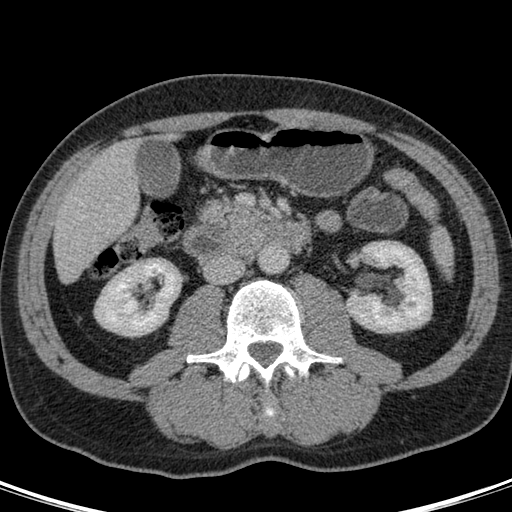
Picture 1: Axial slice of a contrast-enhanced CT (venous phase), soft-tissue window, mean of 5 thin slices.
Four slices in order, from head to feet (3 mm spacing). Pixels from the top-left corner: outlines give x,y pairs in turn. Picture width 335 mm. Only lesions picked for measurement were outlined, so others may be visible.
FINDINGS: A tumor in the head of the pancreas is seen (48 × 32 mm); outline (208,204,240,204,265,214,270,227,260,248,251,253,240,254,227,247,220,230,200,221,199,212).
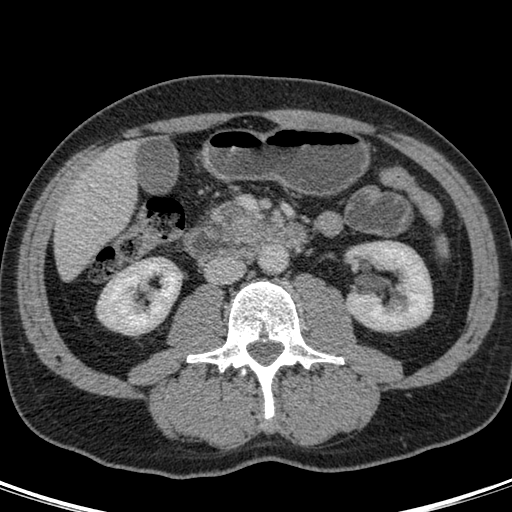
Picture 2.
FINDINGS: A tumor in the head of the pancreas is seen (40 × 26 mm); outline (224,203,238,203,248,207,263,229,261,244,254,250,245,252,234,250,226,231,211,218,211,209).
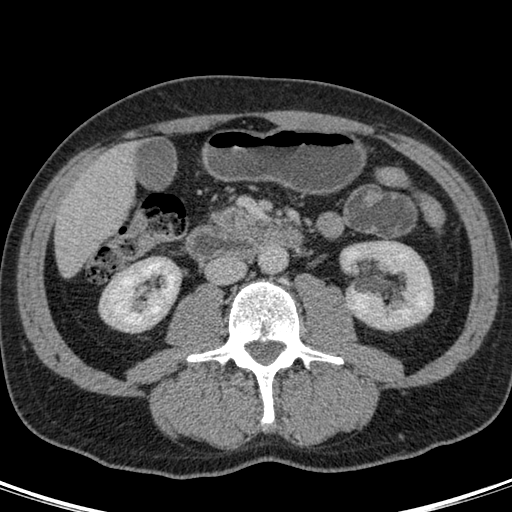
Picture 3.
FINDINGS: Outer part of the tumor in the head of the pancreas: 37 × 21 mm; outline (238,207,250,212,261,223,262,235,253,242,236,241,222,225,212,222,210,215,220,208).
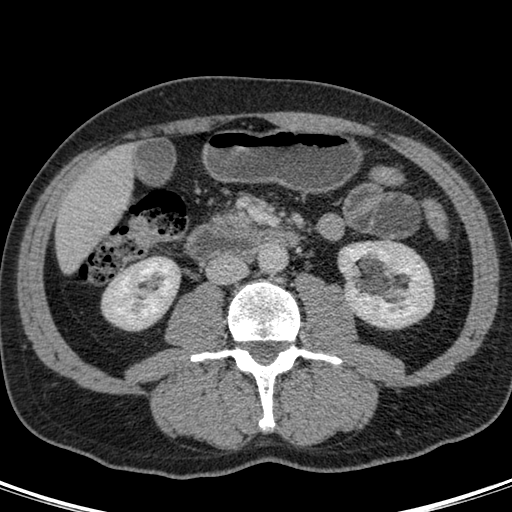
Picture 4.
FINDINGS: Edge of the tumor in the head of the pancreas: 23 mm in long axis; outline (229,209,243,210,254,220,255,227,253,229,245,229,237,232,232,232,229,231,227,225,224,221,223,214,225,210).
IMPRESSION: Tissue diagnosis of the tumor in the head of the pancreas: ductal adenocarcinoma of the pancreas.